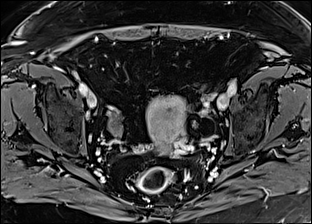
Axial slice of a post-contrast fat-suppressed T1-weighted MRI.
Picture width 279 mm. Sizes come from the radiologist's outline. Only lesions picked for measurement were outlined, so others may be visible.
A uterine tumor is seen (36 × 18 mm).
Tissue diagnosis of the uterine tumor: endometrioid adenocarcinoma of the endometrium.